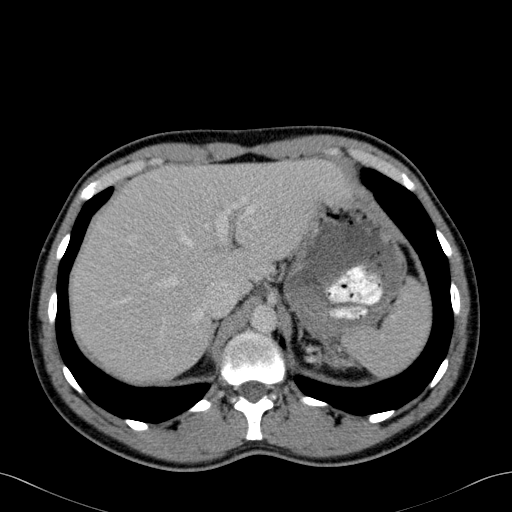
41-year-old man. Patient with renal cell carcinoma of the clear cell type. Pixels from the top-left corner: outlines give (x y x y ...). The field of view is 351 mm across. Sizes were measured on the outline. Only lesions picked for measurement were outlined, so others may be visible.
FINDINGS: The picture shows the outer part of the mass in the left kidney, 2.2 × 1.6 cm; outline (338 344 352 354 354 361 349 366 335 367 323 361 323 354 330 346).
Axial slice of a CT, soft-tissue window.